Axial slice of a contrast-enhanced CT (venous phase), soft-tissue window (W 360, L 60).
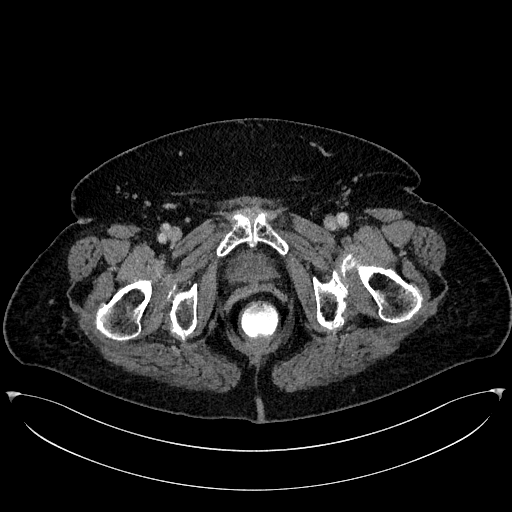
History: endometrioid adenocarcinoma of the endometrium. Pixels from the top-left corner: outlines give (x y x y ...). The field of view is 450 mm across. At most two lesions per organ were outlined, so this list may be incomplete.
[{"finding": "edge of the uterus", "details": "2.2 × 0.9 cm", "outline": "(254 282 258 284 258 289 254 292 239 295 236 294 235 292 236 288 241 286 248 285)"}]